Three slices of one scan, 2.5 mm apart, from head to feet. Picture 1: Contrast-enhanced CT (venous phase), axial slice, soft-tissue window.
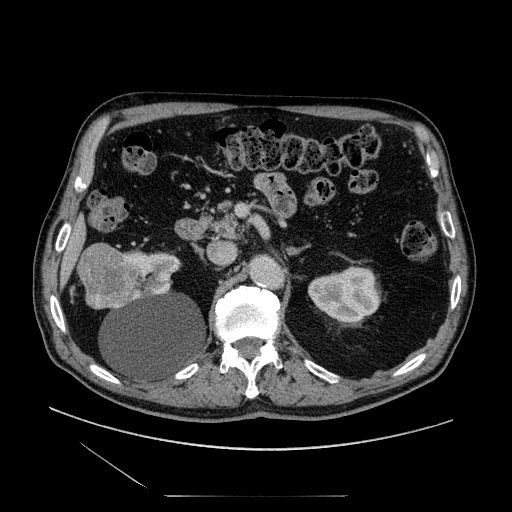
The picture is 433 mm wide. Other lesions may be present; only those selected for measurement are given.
FINDINGS: Tumor in the right kidney: 57 mm in long axis.
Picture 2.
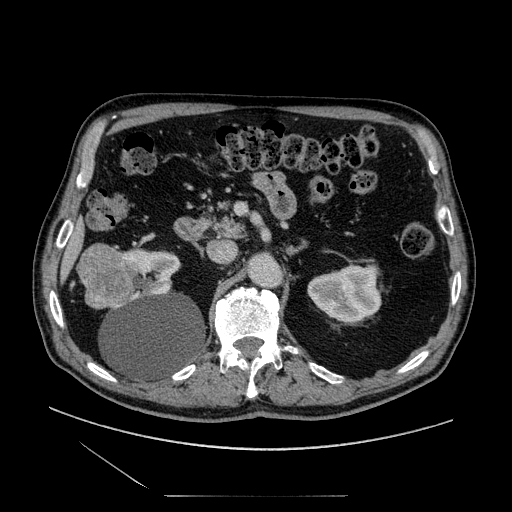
FINDINGS: Tumor in the right kidney: 57 × 48 mm.
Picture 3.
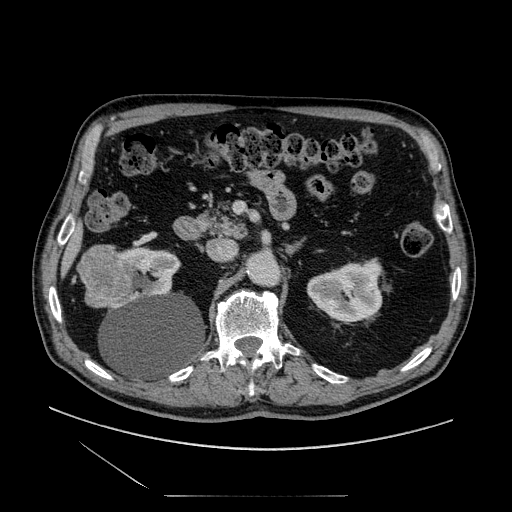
FINDINGS: A tumor in the right kidney is seen (54 × 48 mm).
IMPRESSION: The tumor in the right kidney proved to be renal cell carcinoma of the clear cell type.